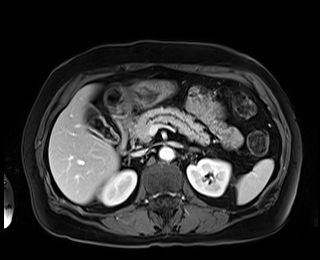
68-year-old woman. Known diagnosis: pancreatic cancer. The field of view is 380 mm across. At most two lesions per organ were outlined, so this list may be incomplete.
- Pancreatic mass: 2.2 cm in long axis
Post-contrast fat-suppressed T1-weighted MRI, axial slice.